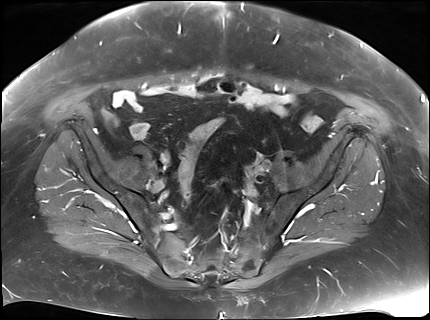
Picture 1: Post-contrast fat-suppressed T1-weighted MRI, axial slice.
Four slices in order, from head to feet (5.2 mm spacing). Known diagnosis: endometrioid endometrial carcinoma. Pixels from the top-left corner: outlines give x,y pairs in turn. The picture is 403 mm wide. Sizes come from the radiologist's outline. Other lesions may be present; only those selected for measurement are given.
- Region outlined as a left pelvic lymph node: outline (244,148,250,148,256,153,256,158,253,163,246,165,241,163,240,155,241,150)
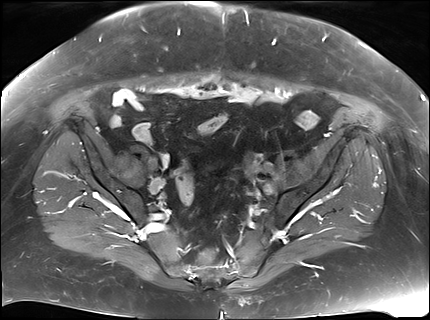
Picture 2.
- Region outlined as a left pelvic lymph node: outline (249,151,253,153,254,156,253,162,248,164,243,162,242,158,244,152)
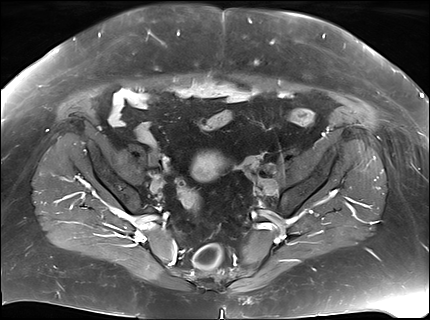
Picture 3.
- Outer part of the uterus: 41 × 32 mm; outline (202,149,214,149,227,157,232,163,232,167,229,170,220,175,214,180,208,182,201,182,198,181,191,175,190,170,191,163,196,152)
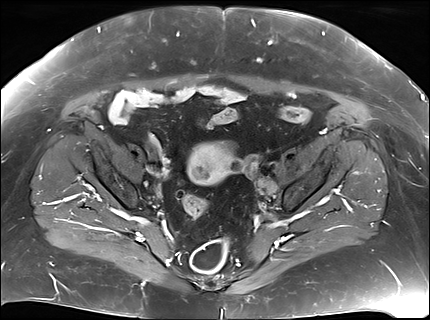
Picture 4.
- Uterus: 50 × 41 mm; outline (208,143,222,143,232,148,238,160,237,171,227,176,220,183,213,186,202,186,193,182,187,171,187,162,192,149,197,145)